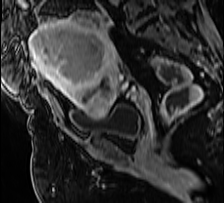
Sagittal reformat of a post-contrast fat-suppressed T1-weighted MRI.
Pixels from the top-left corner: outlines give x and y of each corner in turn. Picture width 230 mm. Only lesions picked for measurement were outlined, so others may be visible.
- Tumor-bearing uterus (part 1 of 2): 120 × 88 mm; <outline>78 8 98 12 103 18 102 26 130 76 127 81 121 82 118 87 121 90 103 120 89 118 51 82 37 75 30 61 29 38 38 23 65 19</outline>
- Tumor-bearing uterus (part 2 of 2): 32 × 19 mm; <outline>134 84 141 86 146 90 150 101 150 110 140 110 131 100 128 92 137 91 138 88</outline>
Pathology of the tumor in the uterus: endometrioid adenocarcinoma of the endometrium.